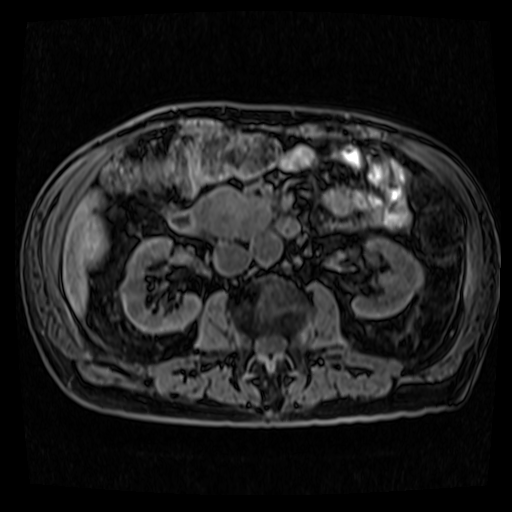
Picture 1: Fat-suppressed T1-weighted MRI, axial slice.
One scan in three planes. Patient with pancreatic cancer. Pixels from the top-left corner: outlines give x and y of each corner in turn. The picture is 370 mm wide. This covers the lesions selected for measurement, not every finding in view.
- Tumor in the pancreas: 50 × 37 mm; <outline>219 186 230 186 249 197 262 199 270 210 269 224 263 233 250 240 220 237 208 228 204 218 203 204 206 196</outline>
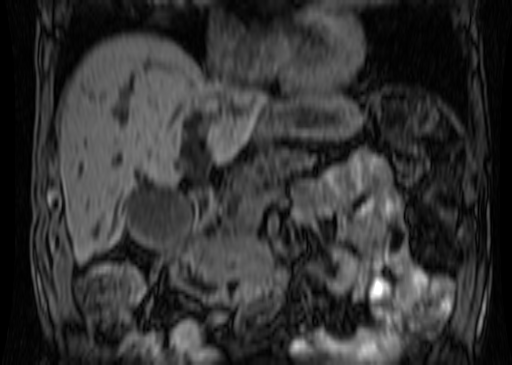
Picture 2: Fat-suppressed T1-weighted MRI, coronal reformat.
- Tumor in the pancreas: 58 × 50 mm; <outline>220 232 255 233 269 245 267 279 271 283 271 289 261 293 220 293 214 283 204 280 201 272 204 245</outline>
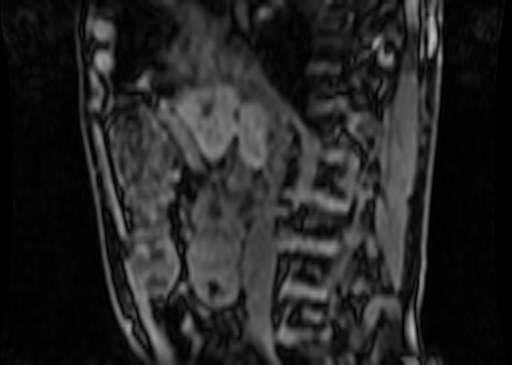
Picture 3: Fat-suppressed T1-weighted MRI, sagittal reformat.
- Tumor in the pancreas: 49 mm in long axis; <outline>214 232 226 232 229 239 241 242 237 250 238 271 233 284 221 286 211 293 198 293 190 277 186 255 189 242</outline>
In three dimensions the tumor in the pancreas is 51 × 37 mm across and 45 mm from top to bottom, with a volume near 51 mL.